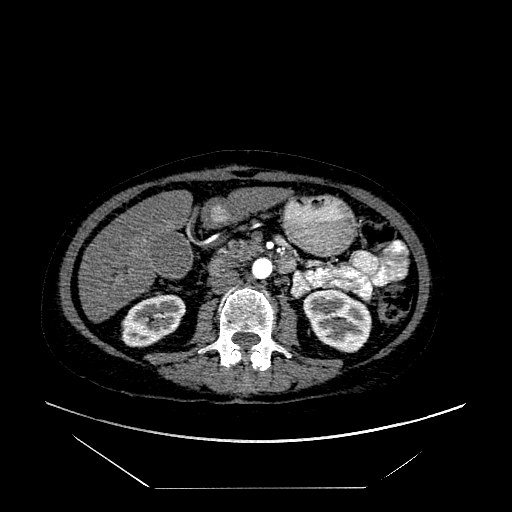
Picture 1: Axial slice of a contrast-enhanced CT (arterial phase), soft-tissue window (W 300, L 70).
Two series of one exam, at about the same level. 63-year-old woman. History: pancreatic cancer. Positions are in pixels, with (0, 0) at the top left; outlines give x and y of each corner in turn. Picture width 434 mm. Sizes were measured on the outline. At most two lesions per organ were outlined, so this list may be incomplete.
[{"finding": "tumor in the pancreas", "details": "3.2 × 1.7 cm, averaging 55 HU", "outline": "<outline>234 241 252 242 265 247 265 251 252 260 242 261 235 259 231 255 229 250 229 244</outline>"}]
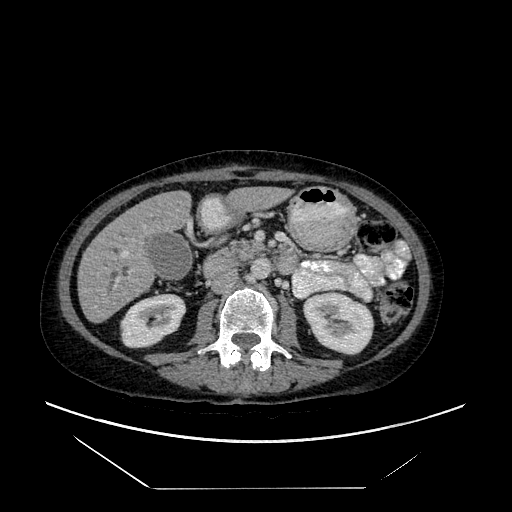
Picture 2: Axial slice of a venous-phase CT, soft-tissue window (W 360, L 60).
[{"finding": "tumor in the pancreas", "details": "3.1 × 1.6 cm, about 65 HU", "outline": "<outline>254 241 260 243 263 246 263 251 259 256 246 260 233 259 227 252 227 247 229 245 241 242</outline>"}]
Mean attenuation of the tumor in the pancreas: 55 HU on picture 1 (arterial phase) and 65 HU on picture 2 (venous phase).